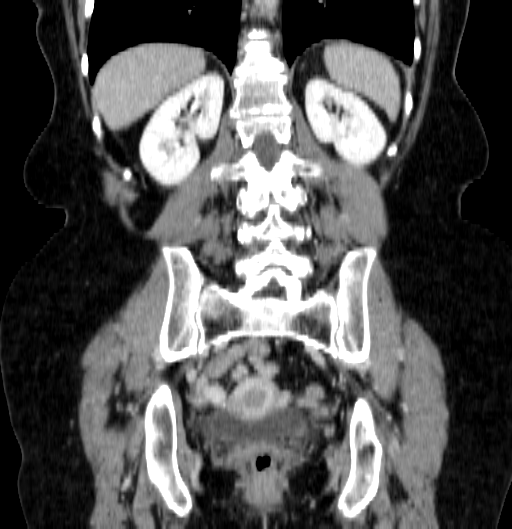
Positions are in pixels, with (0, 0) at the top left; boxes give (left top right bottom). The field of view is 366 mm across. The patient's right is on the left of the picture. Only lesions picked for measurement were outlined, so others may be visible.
- Region outlined for the tumor in the uterus (part 1 of 2): 10 × 5 mm; box (232 450 245 457)
- Region outlined for the tumor in the uterus (part 2 of 2): 36 mm in long axis; box (229 374 277 423)
The tumor in the uterus proved to be endometrioid endometrial carcinoma.
Coronal reformat of a CT, soft-tissue window.